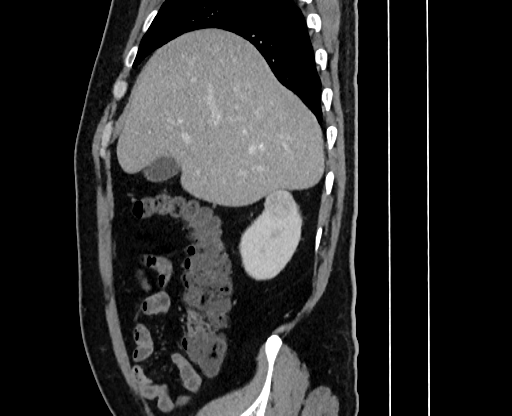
Sagittal reformat of a contrast-enhanced CT (venous phase), soft-tissue window (W 350, L 50).
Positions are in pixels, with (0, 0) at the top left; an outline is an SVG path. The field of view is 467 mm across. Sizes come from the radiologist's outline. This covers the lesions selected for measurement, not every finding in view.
- Tumor in the right kidney: 29 × 27 mm, about 100 HU; outline M278 190H283L289 192L294 204V211L290 215L283 218H279L270 215L267 212L266 207V199L267 196L272 192Z
Pathology of the tumor in the right kidney: clear cell RCC.